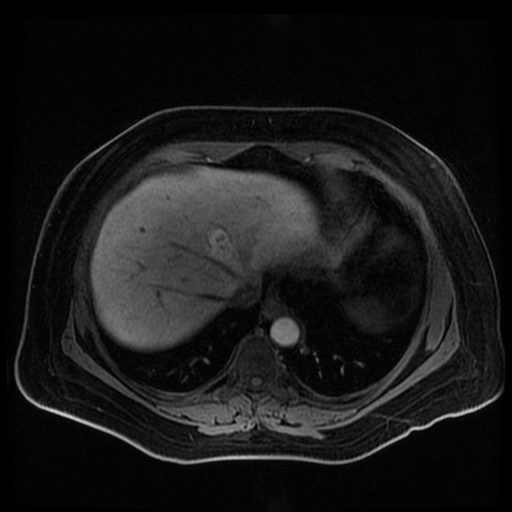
Picture 1: Axial slice of a post-contrast fat-suppressed T1-weighted MRI.
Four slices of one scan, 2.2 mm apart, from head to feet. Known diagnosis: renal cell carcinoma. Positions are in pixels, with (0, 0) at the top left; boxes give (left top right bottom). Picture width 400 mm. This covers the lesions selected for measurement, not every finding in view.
Selected for measurement: Hepatic mass: 2.6 × 2.0 cm; box (207 227 233 258).
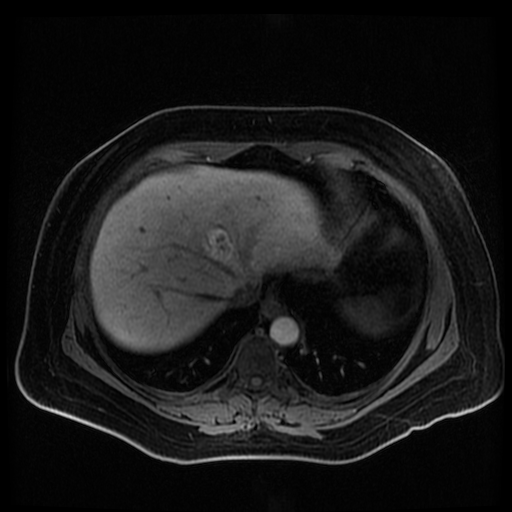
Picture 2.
The picture shows a hepatic mass, 2.9 × 2.1 cm; box (204 226 234 260).
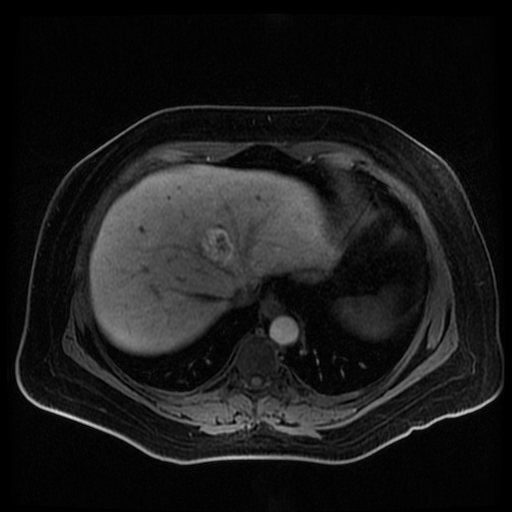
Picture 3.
The picture shows a hepatic mass, 3.0 cm in long axis; box (202 227 234 260).
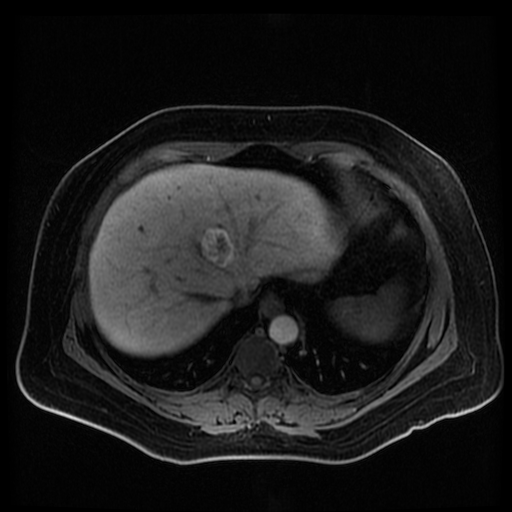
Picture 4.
The picture shows a hepatic mass, 3.3 × 2.6 cm; box (200 227 235 266).